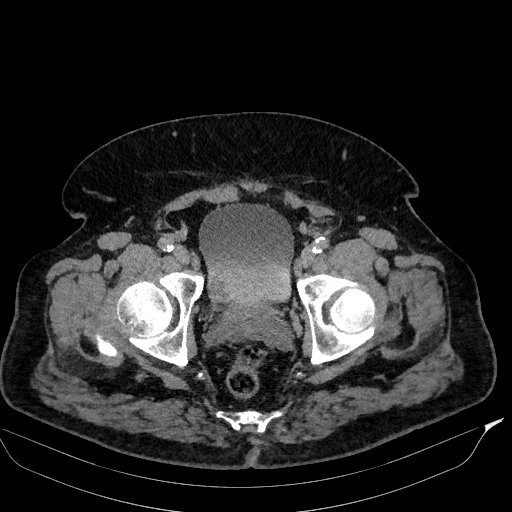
Contrast-enhanced CT (delayed phase), axial slice, soft-tissue window.
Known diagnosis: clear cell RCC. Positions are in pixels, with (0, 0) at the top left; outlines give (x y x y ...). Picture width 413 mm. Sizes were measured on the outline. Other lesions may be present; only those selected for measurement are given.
Measured lesion:
- Bladder lesion: 2.0 × 1.7 cm; outline (214 278 219 278 224 281 228 289 227 296 219 301 211 300 208 294 209 281)